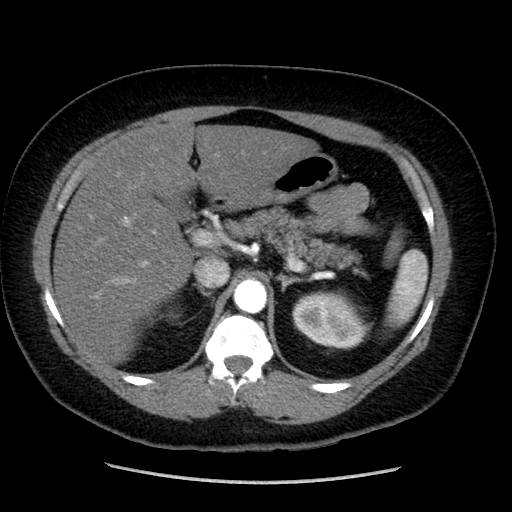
Picture 1: Axial slice of a contrast-enhanced CT, soft-tissue window (W 360, L 60).
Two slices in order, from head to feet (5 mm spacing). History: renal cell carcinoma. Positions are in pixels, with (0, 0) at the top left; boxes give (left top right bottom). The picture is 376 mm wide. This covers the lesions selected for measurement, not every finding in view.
[{"finding": "edge of the right renal mass", "details": "19 mm in long axis", "box": "(165 301 187 325)"}]
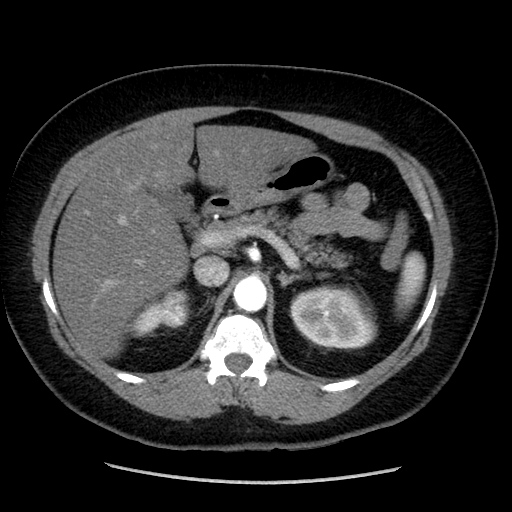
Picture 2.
[{"finding": "edge of the right renal mass", "details": "30 mm in long axis", "box": "(159 289 190 328)"}]